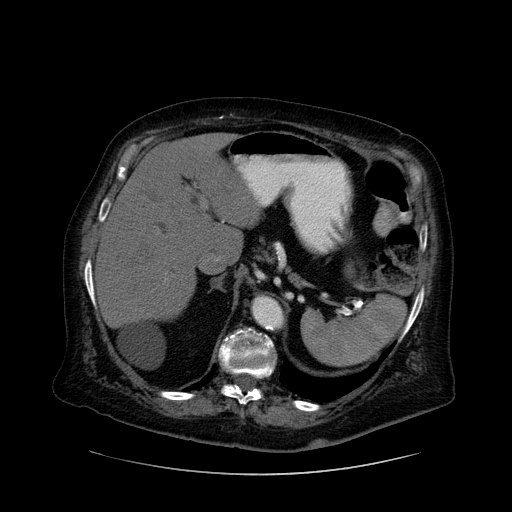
Picture 1: Axial slice of a contrast-enhanced CT, soft-tissue window.
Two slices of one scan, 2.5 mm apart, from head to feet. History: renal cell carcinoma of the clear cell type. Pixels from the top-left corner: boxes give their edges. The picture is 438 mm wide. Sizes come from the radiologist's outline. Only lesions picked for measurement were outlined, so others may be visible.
[{"finding": "right adrenal lesion", "details": "12 mm in long axis", "box": "(left=209, top=277, right=222, bottom=288)"}]
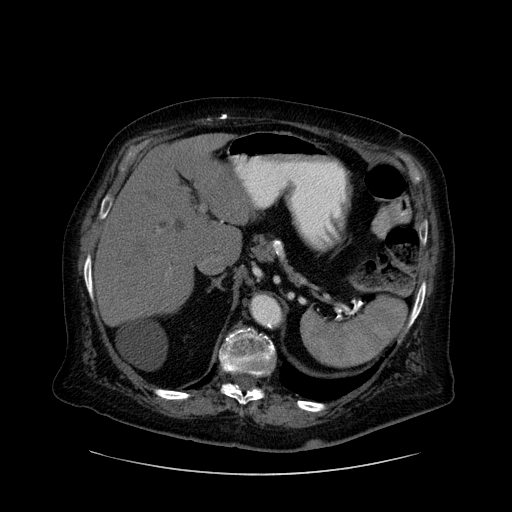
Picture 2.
[{"finding": "outer part of the right adrenal lesion", "details": "7 × 6 mm", "box": "(left=211, top=279, right=218, bottom=285)"}]